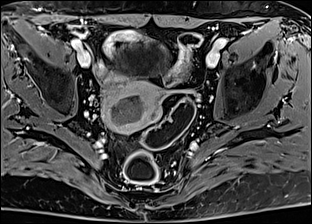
Picture 1: Axial slice of a post-contrast fat-suppressed T1-weighted MRI.
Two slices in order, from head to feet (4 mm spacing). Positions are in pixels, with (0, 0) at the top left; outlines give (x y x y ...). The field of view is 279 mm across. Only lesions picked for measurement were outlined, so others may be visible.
The picture shows the uterus (wall and tumor together), 57 mm in long axis; outline (126 81 141 81 156 86 159 99 145 125 126 133 116 132 106 126 102 118 102 107 111 88).
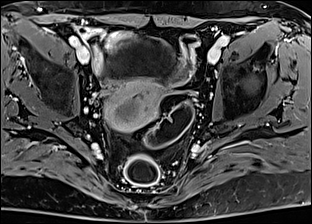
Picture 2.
Uterus (wall and tumor together): 55 mm in long axis; outline (130 81 144 81 156 86 159 91 155 112 149 120 129 131 119 131 108 125 104 113 105 104 124 84).
Tissue diagnosis of the tumor in the uterus: endometrioid adenocarcinoma of the endometrium.